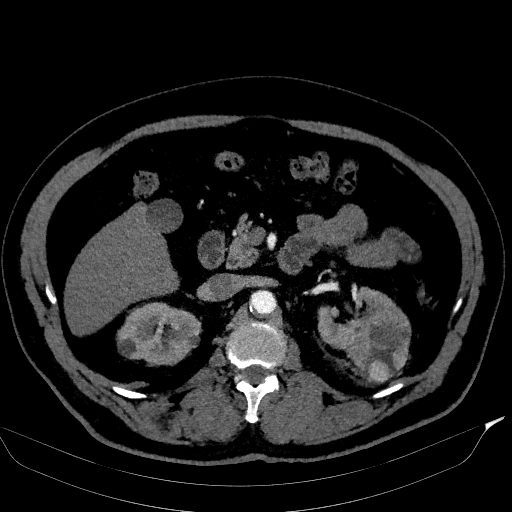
Axial slice of an arterial-phase CT, soft-tissue window (W 300, L 70).
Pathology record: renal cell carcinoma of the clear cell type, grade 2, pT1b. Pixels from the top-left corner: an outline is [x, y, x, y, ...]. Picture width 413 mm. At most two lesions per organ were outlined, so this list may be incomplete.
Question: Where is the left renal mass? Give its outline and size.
Answer: Outline [371, 292, 378, 292, 387, 296, 404, 312, 409, 322, 410, 337, 407, 357, 400, 369, 387, 379, 372, 384, 362, 378, 348, 355, 346, 332, 349, 322, 365, 308, 365, 296], 7.5 cm in long axis.